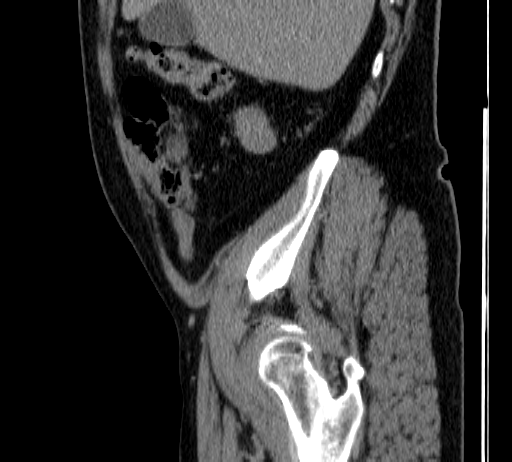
TECHNIQUE: Sagittal reformat of a delayed-phase CT, soft-tissue window.
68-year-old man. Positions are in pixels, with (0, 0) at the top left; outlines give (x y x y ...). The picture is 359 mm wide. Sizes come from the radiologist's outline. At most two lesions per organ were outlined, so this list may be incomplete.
FINDINGS: A tumor in the right kidney is seen (37 × 26 mm); outline (243 106 254 106 262 111 276 137 276 144 267 153 252 153 240 144 234 135 235 112).
IMPRESSION: Tissue diagnosis of the tumor in the right kidney: renal cell carcinoma of the clear cell type.